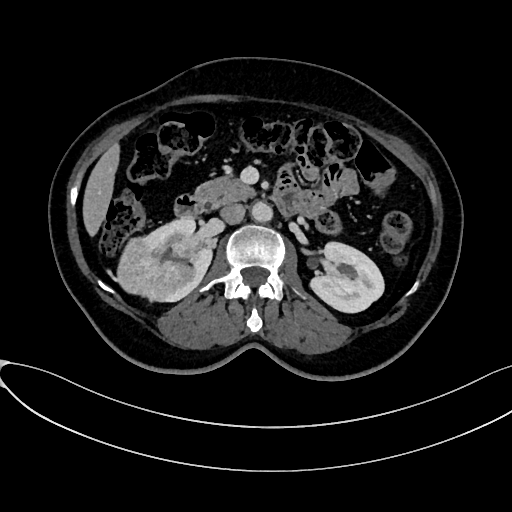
Picture 1: Axial slice of a contrast-enhanced CT (venous phase), soft-tissue window.
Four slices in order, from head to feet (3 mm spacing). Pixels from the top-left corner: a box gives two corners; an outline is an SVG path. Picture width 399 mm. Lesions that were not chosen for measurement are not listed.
- Tumor in the right kidney: 6.0 cm in long axis; outline M133 238H140L150 244L152 257L187 265L191 268L193 277L185 287L170 297L150 301L145 296L124 290L118 280L117 268L127 242Z
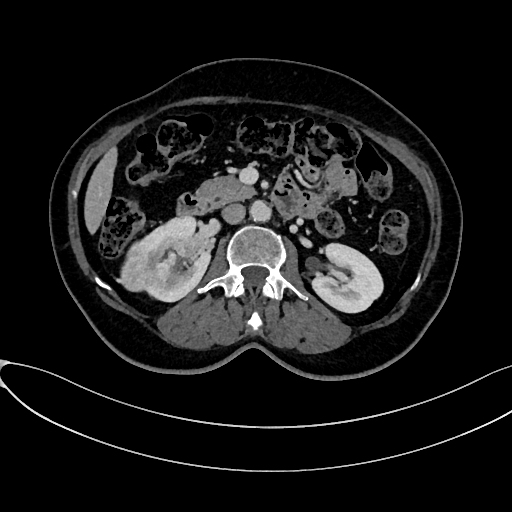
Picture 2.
- Edge of the tumor in the right kidney: 4.4 × 3.7 cm; outline M135 243L140 244L155 265L168 269L171 273L166 286L154 295L145 290L134 291L128 289L121 280V271L127 252L131 245Z
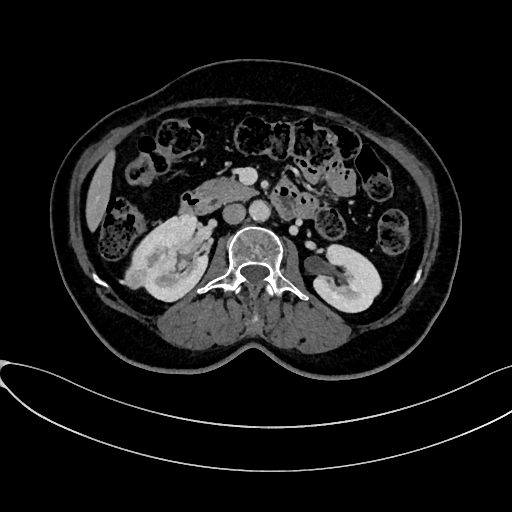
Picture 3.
- Edge of the tumor in the right kidney: 2.2 × 2.0 cm; outline M141 262L147 268L149 279L146 284L131 288L125 281L126 270L131 263Z
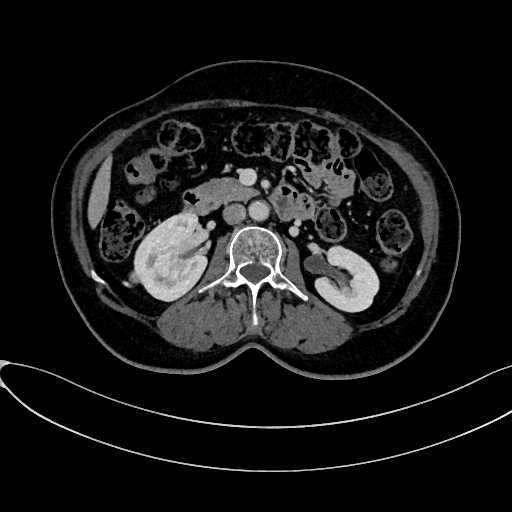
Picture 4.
- Edge of the tumor in the right kidney: 1.0 × 0.8 cm; box x1=129 y1=271 x2=139 y2=283
The tumor in the right kidney proved to be clear cell RCC.